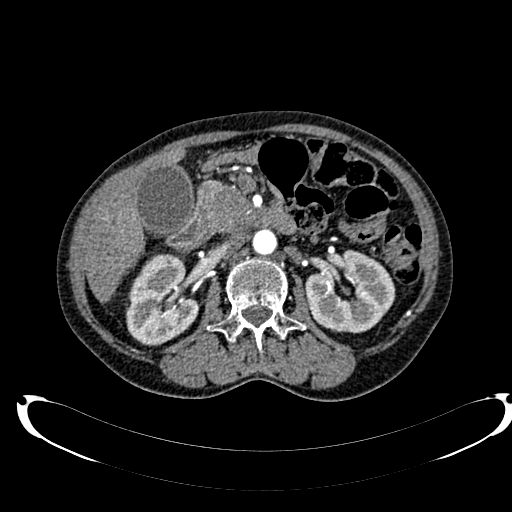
Picture 1: Axial slice of a contrast-enhanced CT, soft-tissue window.
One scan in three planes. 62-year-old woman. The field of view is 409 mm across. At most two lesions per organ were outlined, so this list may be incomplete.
Measured lesion: A mass in the head of the pancreas is seen (4.0 × 3.0 cm).
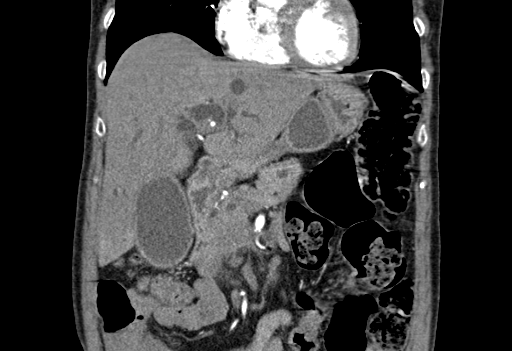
Picture 2: Coronal reformat of a contrast-enhanced CT, soft-tissue window (W 350, L 50).
Mass in the head of the pancreas: 3.8 × 3.1 cm. The picture shows a lesion in the liver, 1.5 cm in long axis.
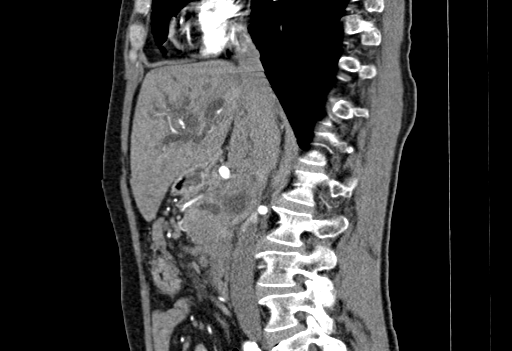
Picture 3: Sagittal reformat of a contrast-enhanced CT, soft-tissue window.
Lesion in the liver: 1.0 cm in long axis. Mass in the head of the pancreas: 4.2 × 3.0 cm.
In three dimensions the mass in the head of the pancreas is 4.1 × 3.0 × 3.4 cm (long axis, short axis, height), with a volume near 20 mL.
The mass in the head of the pancreas proved to be ductal adenocarcinoma of the pancreas.